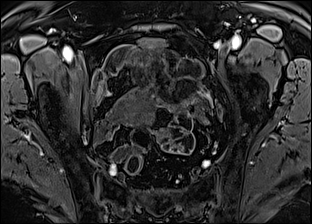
Picture 1: Post-contrast fat-suppressed T1-weighted MRI, oblique axial slice.
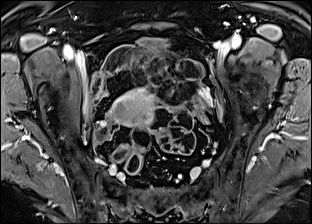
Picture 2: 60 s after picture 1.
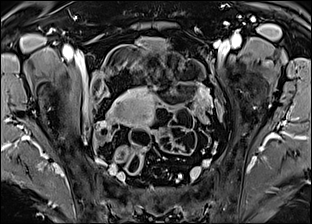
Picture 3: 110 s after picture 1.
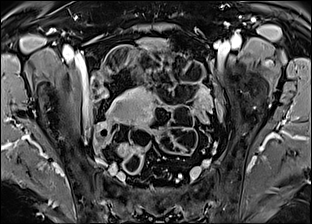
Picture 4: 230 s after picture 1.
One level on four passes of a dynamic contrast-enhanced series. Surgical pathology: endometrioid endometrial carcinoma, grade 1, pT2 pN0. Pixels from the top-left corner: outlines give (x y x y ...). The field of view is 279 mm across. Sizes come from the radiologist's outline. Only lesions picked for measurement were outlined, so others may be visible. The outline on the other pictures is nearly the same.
The picture shows the tumor-bearing uterus, 43 × 35 mm; outline (132 88 146 88 152 107 152 115 149 122 142 125 133 125 107 118 107 111 117 96).
Compared with picture 1, the tumor-bearing uterus has a signal of 2.4× on picture 2, 2.4× on picture 3 and 2.3× on picture 4.